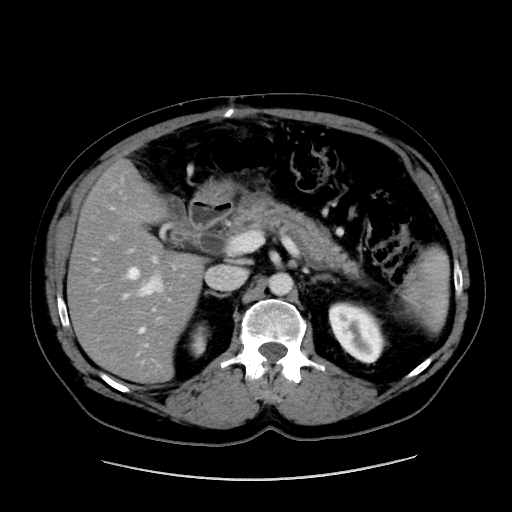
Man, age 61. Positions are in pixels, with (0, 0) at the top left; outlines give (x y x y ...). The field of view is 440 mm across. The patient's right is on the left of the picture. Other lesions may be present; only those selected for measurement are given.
The picture shows a pancreatic lesion, 2.3 × 1.5 cm; outline (204 234 211 234 224 239 225 247 215 253 202 249 200 240). Peripancreatic lymph node: 0.7 cm in short axis; outline (230 257 247 257 252 259 253 262 251 264 232 264 225 263 224 260 225 258).
Venous-phase CT, axial slice, soft-tissue window (W 300, L 70).